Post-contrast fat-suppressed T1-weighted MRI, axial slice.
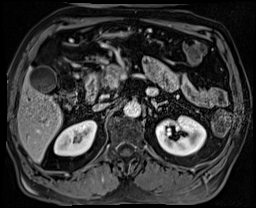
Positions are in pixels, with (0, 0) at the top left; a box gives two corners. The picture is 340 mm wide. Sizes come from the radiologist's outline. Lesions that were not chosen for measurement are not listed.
- Tumor in the head of the pancreas: 18 × 16 mm; box x1=107 y1=64 x2=118 y2=76
Pathology of the tumor in the head of the pancreas: pancreatic ductal adenocarcinoma.